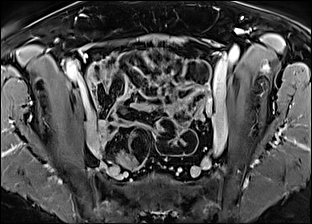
Post-contrast fat-suppressed T1-weighted MRI, oblique axial slice.
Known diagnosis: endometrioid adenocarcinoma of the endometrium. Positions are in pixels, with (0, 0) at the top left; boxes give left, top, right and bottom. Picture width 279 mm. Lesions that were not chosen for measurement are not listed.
Outer part of the uterus: 8 × 5 mm; <box>120 109 128 114</box>.